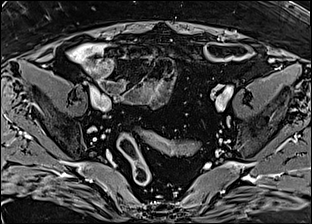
TECHNIQUE: Fat-suppressed T1-weighted MRI, axial slice.
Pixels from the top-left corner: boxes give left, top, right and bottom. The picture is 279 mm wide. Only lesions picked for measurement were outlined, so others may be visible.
FINDINGS: Edge of the uterus: 34 × 18 mm; <box>131 80 165 103</box>.